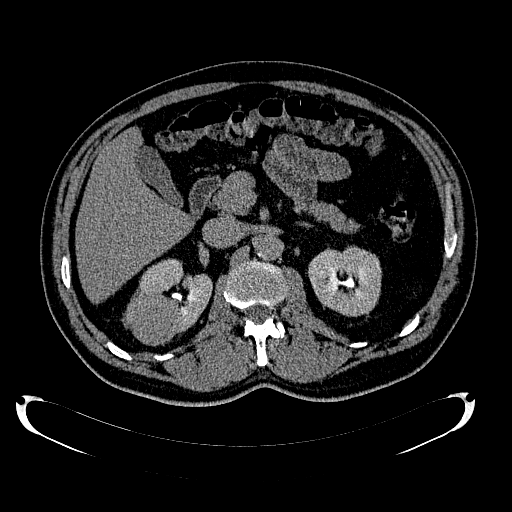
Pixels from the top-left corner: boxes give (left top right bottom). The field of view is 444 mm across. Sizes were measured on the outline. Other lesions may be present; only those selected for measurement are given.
Tumor in the right kidney: 4.9 × 4.4 cm, about 65 HU; box (127 292 181 344).
Tissue diagnosis of the tumor in the right kidney: clear cell renal cell carcinoma.
Contrast-enhanced CT (delayed phase), axial slice, soft-tissue window (W 300, L 70).